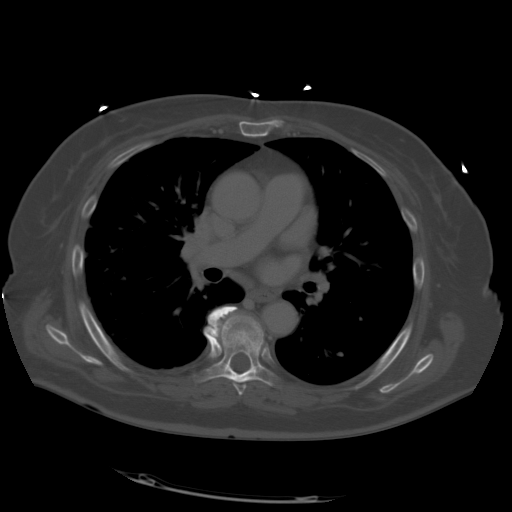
Picture 1: CT, axial slice, bone window (W 1800, L 400), mean of 3 thin slices.
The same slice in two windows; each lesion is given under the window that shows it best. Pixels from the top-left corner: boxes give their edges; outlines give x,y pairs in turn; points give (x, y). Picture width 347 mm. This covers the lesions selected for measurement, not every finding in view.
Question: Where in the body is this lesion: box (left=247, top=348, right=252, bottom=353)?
Answer: Edge of the spinal lesion, 4 mm in long axis.
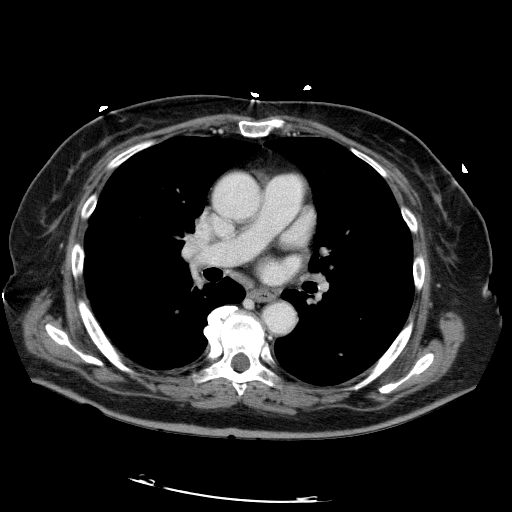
Picture 2: Contrast-enhanced CT, axial slice through the chest, soft-tissue window (W 350, L 50), mean of 3 thin slices.
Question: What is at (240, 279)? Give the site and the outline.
Answer: Mediastinal lymph node, 6 mm in short axis, about 60 HU; outline (232,272,236,272,242,274,251,279,253,286,251,288,248,288,231,277,230,274).